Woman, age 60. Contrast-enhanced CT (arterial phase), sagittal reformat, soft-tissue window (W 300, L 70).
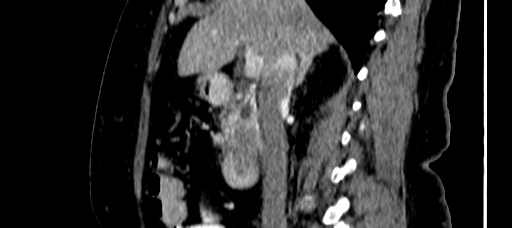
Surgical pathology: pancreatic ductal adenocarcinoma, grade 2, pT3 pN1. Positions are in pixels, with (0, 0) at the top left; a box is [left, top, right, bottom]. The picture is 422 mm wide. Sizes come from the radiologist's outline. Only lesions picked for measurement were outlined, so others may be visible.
A pancreatic head mass is seen (43 × 28 mm, about 65 HU); box [223, 122, 262, 170].